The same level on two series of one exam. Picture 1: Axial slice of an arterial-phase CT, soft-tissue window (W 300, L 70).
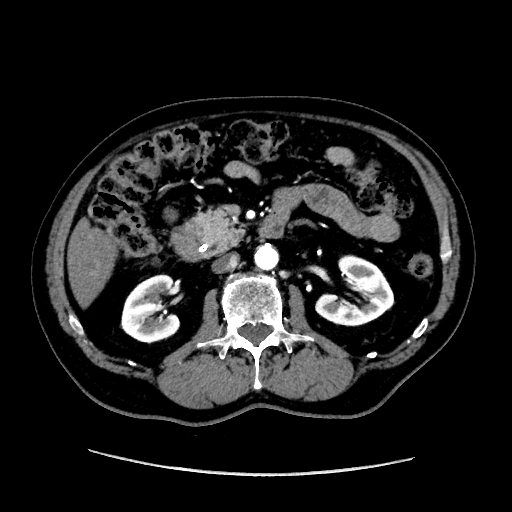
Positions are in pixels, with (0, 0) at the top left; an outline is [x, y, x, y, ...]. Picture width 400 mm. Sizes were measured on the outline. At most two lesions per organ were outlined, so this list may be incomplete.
FINDINGS: Tumor in the head of the pancreas: 19 mm in long axis, mean 85 HU; outline [191, 220, 197, 221, 201, 226, 202, 237, 199, 242, 191, 240, 188, 232, 188, 224].
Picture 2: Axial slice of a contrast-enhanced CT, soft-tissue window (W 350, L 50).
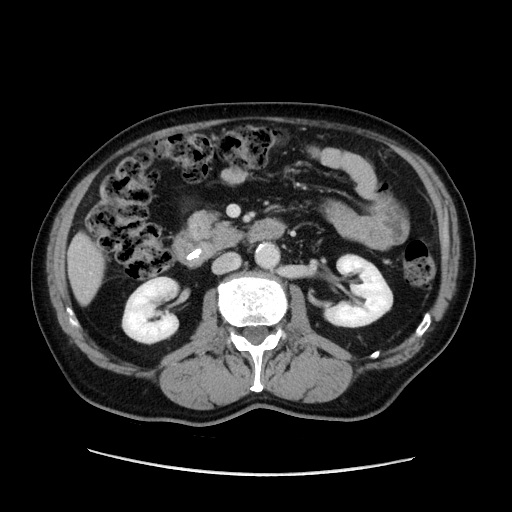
FINDINGS: Tumor in the head of the pancreas: 22 × 16 mm, about 100 HU; outline [192, 213, 204, 213, 207, 217, 208, 232, 205, 237, 201, 239, 194, 238, 189, 226, 189, 216].
The tumor in the head of the pancreas measures 85 HU on picture 1 (arterial phase) and 100 HU on picture 2.
IMPRESSION: Tissue diagnosis of the tumor in the head of the pancreas: pancreatic ductal adenocarcinoma.